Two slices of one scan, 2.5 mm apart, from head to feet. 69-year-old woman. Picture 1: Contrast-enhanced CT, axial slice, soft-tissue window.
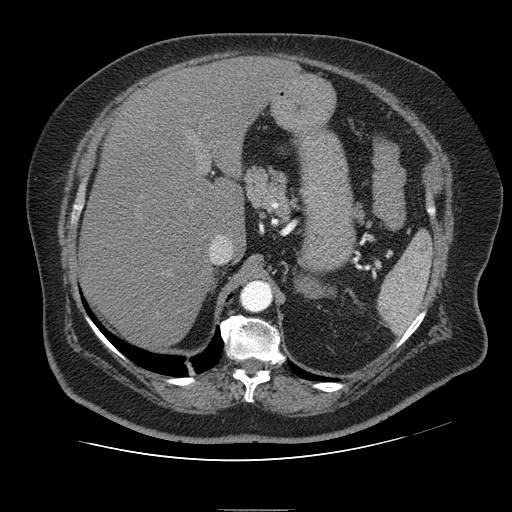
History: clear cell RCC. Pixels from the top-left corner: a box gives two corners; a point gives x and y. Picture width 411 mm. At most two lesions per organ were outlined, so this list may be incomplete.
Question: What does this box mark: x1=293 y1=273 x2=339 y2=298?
Answer: Left adrenal mass, 3.9 × 1.9 cm.
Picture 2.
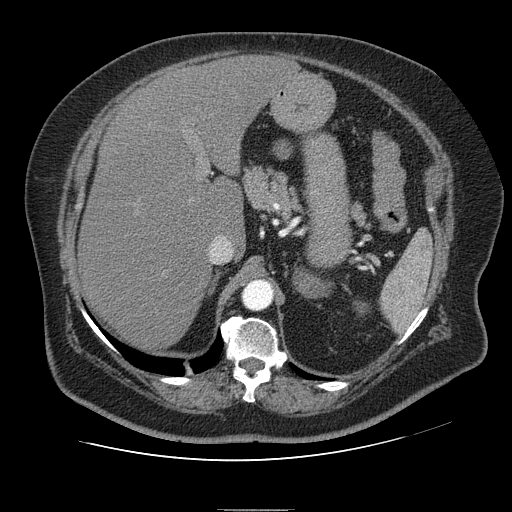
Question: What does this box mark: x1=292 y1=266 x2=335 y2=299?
Answer: Left adrenal mass, 3.8 × 2.1 cm.
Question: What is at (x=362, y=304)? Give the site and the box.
Answer: Edge of the left renal mass, 1.7 × 1.4 cm; box x1=353 y1=299 x2=370 y2=317.